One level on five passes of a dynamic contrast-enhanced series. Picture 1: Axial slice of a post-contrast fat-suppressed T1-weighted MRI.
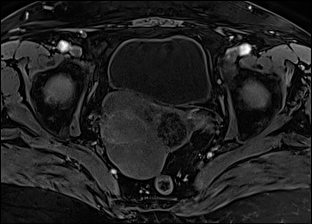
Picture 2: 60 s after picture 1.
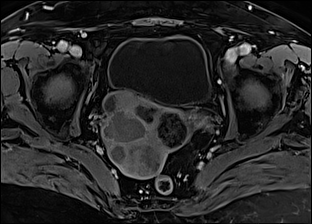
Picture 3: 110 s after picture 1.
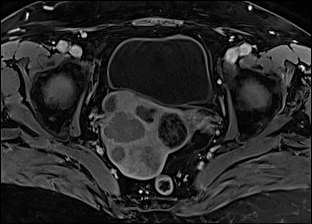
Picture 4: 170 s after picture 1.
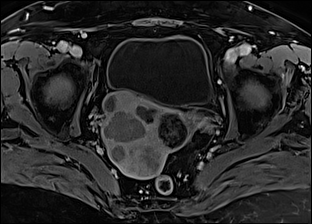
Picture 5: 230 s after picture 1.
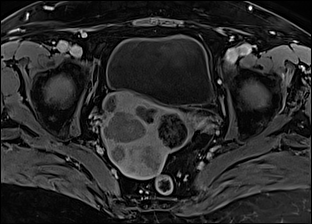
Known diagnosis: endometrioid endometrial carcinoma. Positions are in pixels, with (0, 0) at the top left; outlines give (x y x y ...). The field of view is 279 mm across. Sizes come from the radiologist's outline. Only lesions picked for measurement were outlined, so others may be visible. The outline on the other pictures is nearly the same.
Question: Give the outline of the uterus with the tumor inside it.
Answer: Outline (110 93 132 93 176 110 191 122 192 134 189 140 172 152 160 172 149 179 137 179 125 175 107 152 100 129 102 104), 8.5 cm in long axis.
Compared with picture 1, the uterus with the tumor inside it has a signal of 1.4× on picture 2, 1.5× on picture 3, 1.6× on picture 4 and 1.6× on picture 5.